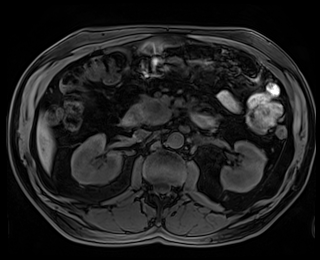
Picture 1: Fat-suppressed T1-weighted MRI, axial slice.
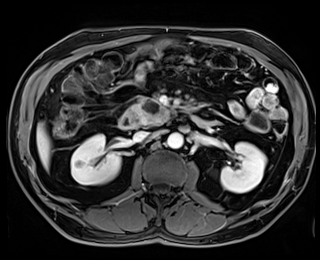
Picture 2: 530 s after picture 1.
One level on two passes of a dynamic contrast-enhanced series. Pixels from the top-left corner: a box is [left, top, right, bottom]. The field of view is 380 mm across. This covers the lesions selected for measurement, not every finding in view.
- Mass in the head of the pancreas: 2.4 cm in long axis; box [141, 98, 159, 114]
Tissue diagnosis of the mass in the head of the pancreas: ductal adenocarcinoma of the pancreas.